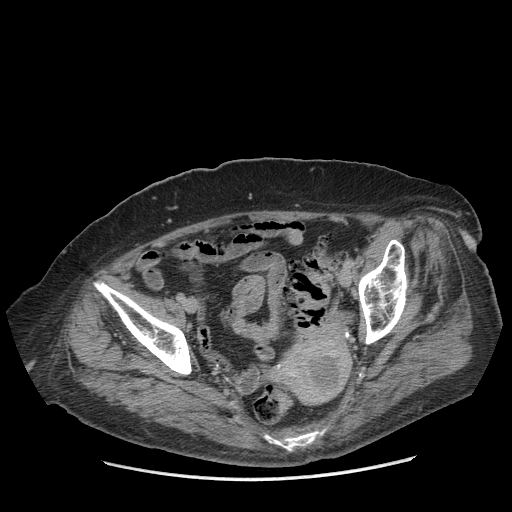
Picture 1: Axial slice of a CT, soft-tissue window (W 400, L 40).
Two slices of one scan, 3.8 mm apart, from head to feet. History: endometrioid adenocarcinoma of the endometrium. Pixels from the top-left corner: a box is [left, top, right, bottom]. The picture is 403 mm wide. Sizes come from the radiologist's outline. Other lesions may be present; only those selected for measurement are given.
Selected for measurement: The picture shows a uterine tumor, 3.5 × 2.7 cm, mean 55 HU; box [304, 353, 341, 393].
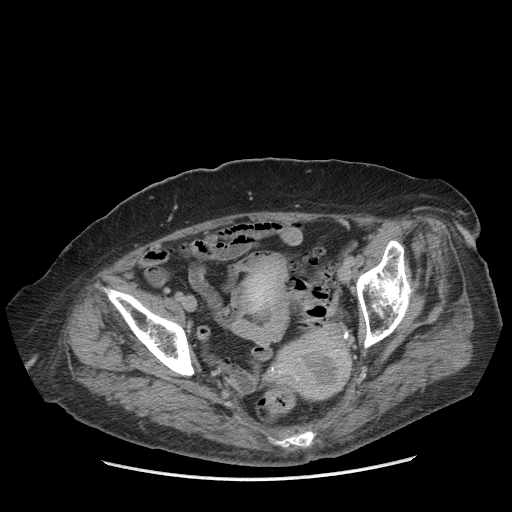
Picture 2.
The picture shows a uterine tumor, 3.9 cm in long axis, about 60 HU; box [298, 349, 339, 388].